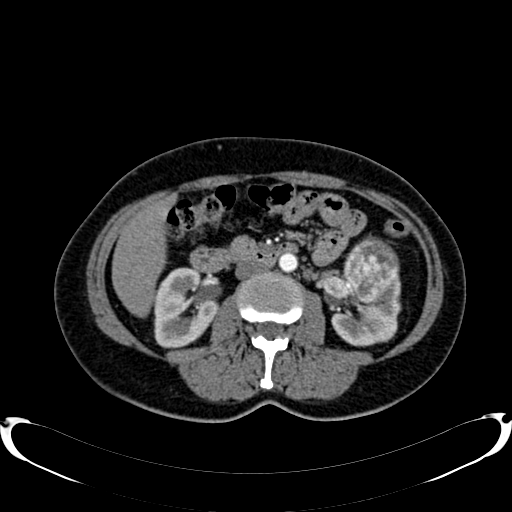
Picture 1: Contrast-enhanced CT, axial slice, soft-tissue window (W 360, L 60), mean of 3 thin slices. 398 mm wide.
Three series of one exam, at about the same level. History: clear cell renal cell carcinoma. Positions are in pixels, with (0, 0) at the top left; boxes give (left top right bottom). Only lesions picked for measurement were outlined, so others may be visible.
FINDINGS: Mass in the left kidney: 5.1 × 4.2 cm, mean 90 HU; box (344 237 397 301).
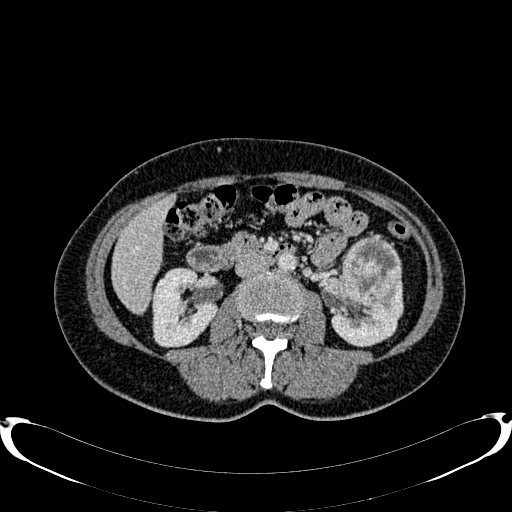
Picture 2: Venous-phase CT, axial slice, soft-tissue window (W 350, L 50). 398 mm wide.
FINDINGS: The picture shows a mass in the left kidney, 5.3 × 4.5 cm, averaging 80 HU; box (342 237 400 304).
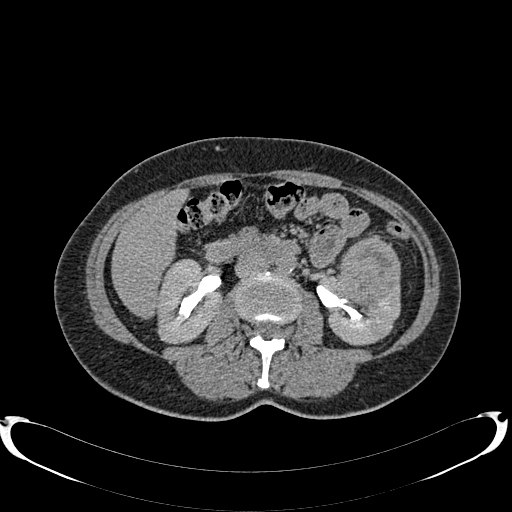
Picture 3: Contrast-enhanced CT (delayed phase), axial slice, soft-tissue window (W 400, L 40). 401 mm wide.
FINDINGS: A mass in the left kidney is seen (5.3 cm in long axis, about 65 HU); box (341 238 400 305).
Mean attenuation of the mass in the left kidney: 90 HU on picture 1, 80 HU on picture 2 (venous phase) and 65 HU on picture 3 (delayed phase).